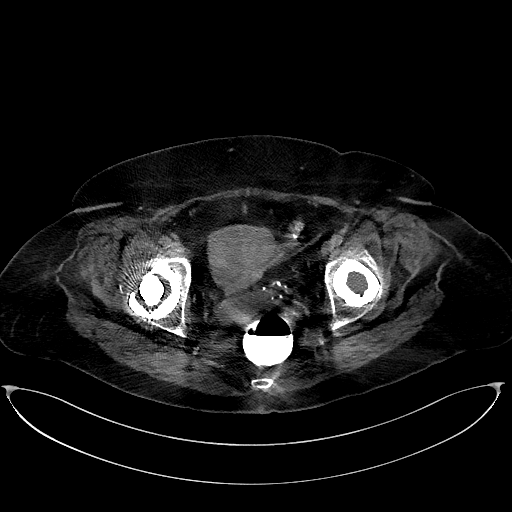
Picture 1: Axial slice of a venous-phase CT, soft-tissue window.
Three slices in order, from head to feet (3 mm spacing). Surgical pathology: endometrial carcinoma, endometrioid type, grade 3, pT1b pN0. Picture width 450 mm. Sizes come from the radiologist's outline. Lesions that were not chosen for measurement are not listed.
FINDINGS: Uterus with the tumor inside it: 75 × 60 mm.
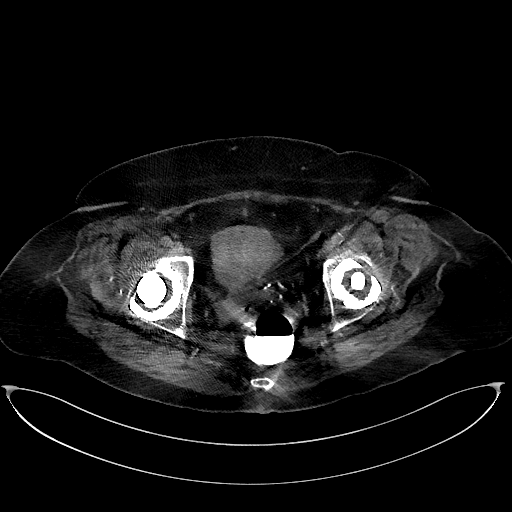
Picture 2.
FINDINGS: The picture shows the uterus with the tumor inside it, 63 mm in long axis.
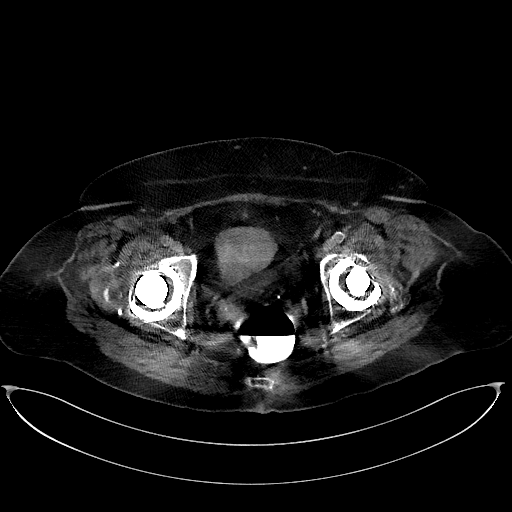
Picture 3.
FINDINGS: The picture shows the uterus with the tumor inside it, 58 mm in long axis.